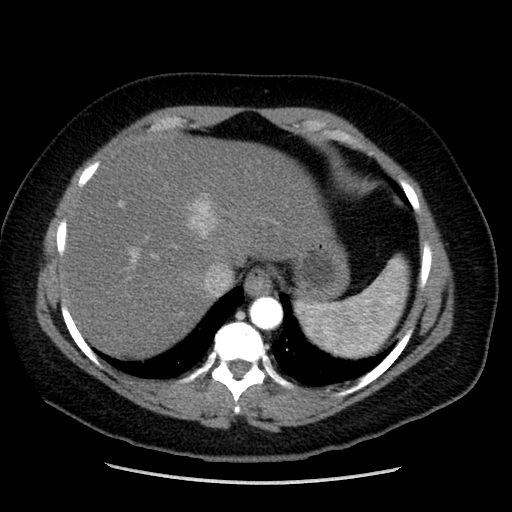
Picture 1: Axial slice of a contrast-enhanced CT, soft-tissue window (W 360, L 60).
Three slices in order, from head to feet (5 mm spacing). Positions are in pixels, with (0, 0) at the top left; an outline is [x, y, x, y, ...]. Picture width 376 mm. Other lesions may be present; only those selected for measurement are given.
[{"finding": "hepatic mass", "details": "2.9 × 2.3 cm", "outline": "[195, 198, 205, 199, 210, 202, 215, 210, 216, 223, 214, 229, 210, 234, 202, 235, 198, 234, 189, 227, 187, 223, 186, 217, 188, 204, 190, 200]"}]
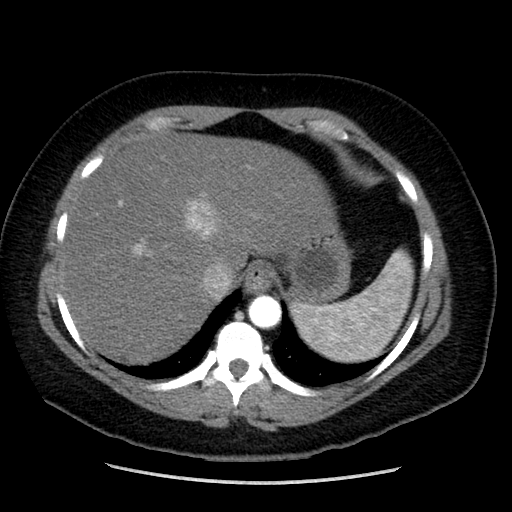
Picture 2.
[{"finding": "hepatic mass", "details": "3.2 × 2.4 cm", "outline": "[191, 198, 201, 198, 207, 200, 212, 205, 216, 212, 217, 222, 216, 228, 210, 236, 205, 238, 201, 238, 195, 235, 185, 222, 185, 204]"}]
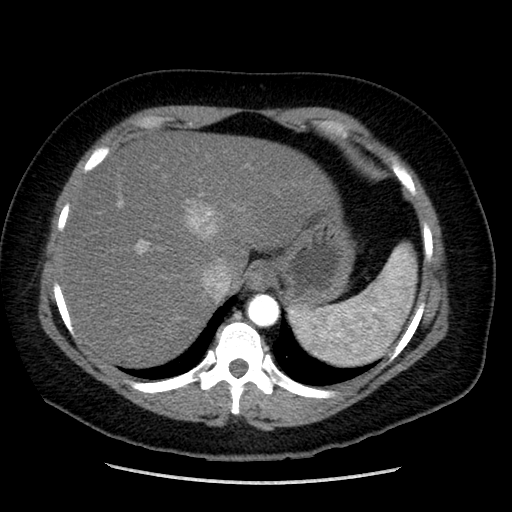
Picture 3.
[{"finding": "hepatic mass", "details": "3.1 × 2.4 cm", "outline": "[191, 200, 203, 200, 211, 205, 214, 209, 216, 217, 216, 230, 214, 235, 207, 239, 200, 239, 195, 237, 188, 230, 185, 223, 184, 210, 186, 205]"}]